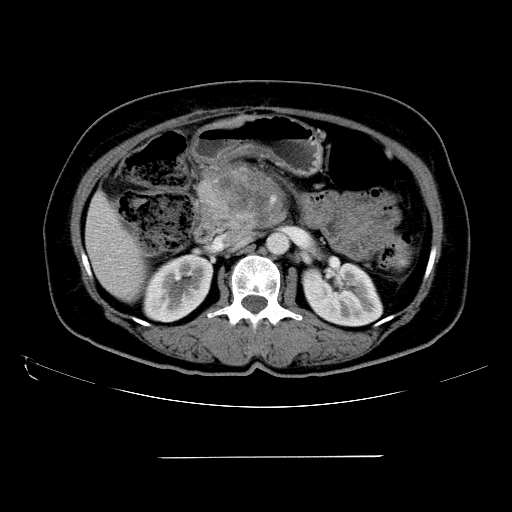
Picture 1: Axial slice of a contrast-enhanced CT, soft-tissue window (W 300, L 70), mean of 3 thin slices.
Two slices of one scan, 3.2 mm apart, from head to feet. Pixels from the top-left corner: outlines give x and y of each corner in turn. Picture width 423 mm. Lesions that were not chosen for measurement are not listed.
FINDINGS: Mass in the head of the pancreas: 78 × 60 mm, averaging 75 HU; <outline>230 164 253 164 273 179 282 191 286 205 284 218 265 228 247 230 213 225 197 194 201 175 207 169</outline>.
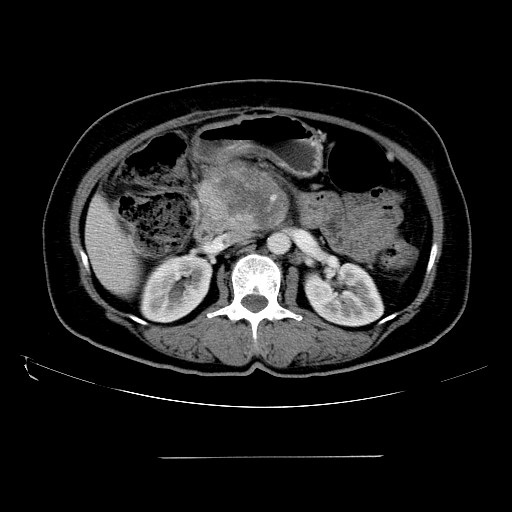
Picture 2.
FINDINGS: A mass in the head of the pancreas is seen (77 mm in long axis, averaging 75 HU); <outline>223 160 237 160 251 164 270 176 282 189 287 200 287 210 281 222 272 228 251 231 212 227 197 194 197 188 208 167</outline>.
IMPRESSION: The mass in the head of the pancreas proved to be ductal adenocarcinoma of the pancreas.